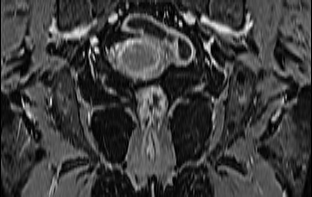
Coronal reformat of a post-contrast fat-suppressed T1-weighted MRI.
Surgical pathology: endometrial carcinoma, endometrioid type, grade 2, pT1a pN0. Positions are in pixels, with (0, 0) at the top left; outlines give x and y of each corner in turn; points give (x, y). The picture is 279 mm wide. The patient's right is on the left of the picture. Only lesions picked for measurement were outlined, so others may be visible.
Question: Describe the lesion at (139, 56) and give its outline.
Answer: Uterine tumor, 35 × 26 mm; <outline>129 43 140 43 144 45 151 45 158 53 157 61 153 66 146 66 144 71 128 71 126 70 125 65 121 61 121 52</outline>.